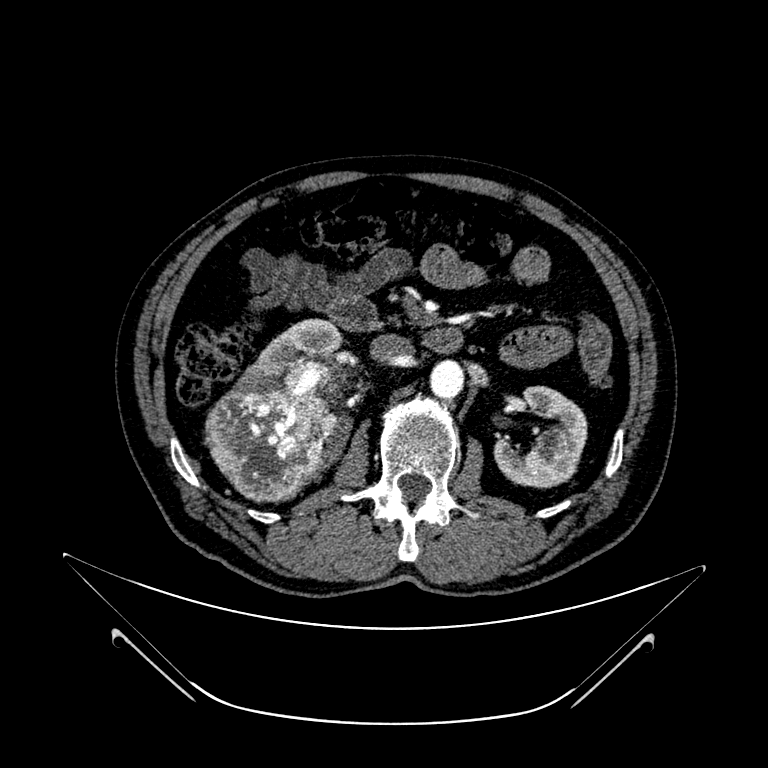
Axial slice of a contrast-enhanced CT (arterial phase), soft-tissue window (W 300, L 70).
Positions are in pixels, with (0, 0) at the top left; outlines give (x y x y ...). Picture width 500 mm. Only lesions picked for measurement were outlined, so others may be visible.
- Outlined region in the right kidney: 104 × 94 mm; outline (275 343 296 347 335 372 339 393 330 410 350 417 353 423 341 456 315 482 289 498 261 501 243 496 221 472 209 450 205 433 206 422 218 400 267 345)
- Mass in the left kidney: 30 × 21 mm; outline (554 426 560 427 564 430 567 439 565 455 554 466 547 469 536 467 531 462 530 455 536 438 549 428)